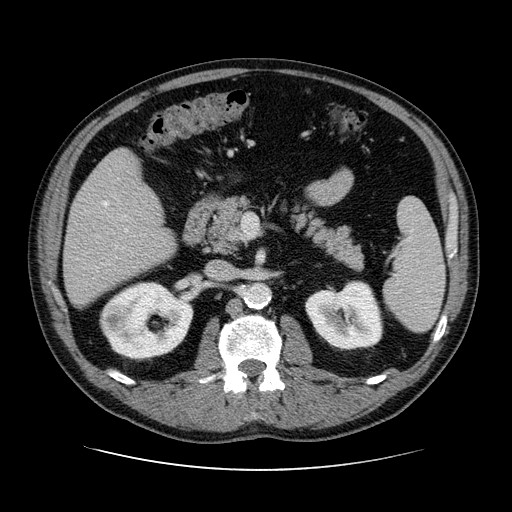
Picture 1: Contrast-enhanced CT, axial slice, soft-tissue window (W 350, L 50).
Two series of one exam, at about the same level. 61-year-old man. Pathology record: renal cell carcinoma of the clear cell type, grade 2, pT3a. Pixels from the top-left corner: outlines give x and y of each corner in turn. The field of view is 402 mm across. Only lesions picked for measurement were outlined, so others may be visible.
A mass in the right kidney is seen (24 × 21 mm, averaging 90 HU); <outline>113 305 121 305 126 307 129 314 128 326 118 333 108 332 104 323 105 312 109 306</outline>.
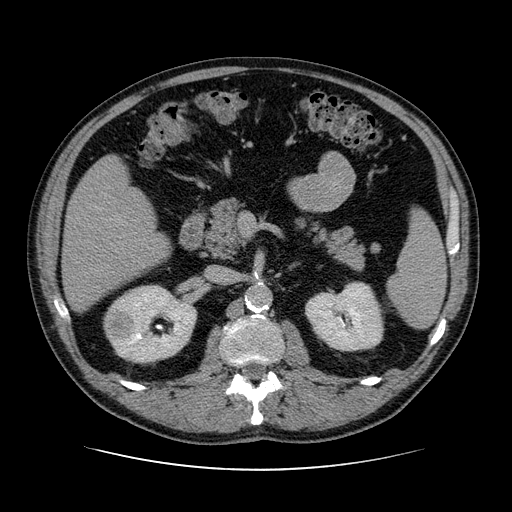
Picture 2: Contrast-enhanced CT (delayed phase), axial slice, soft-tissue window (W 350, L 50).
A mass in the right kidney is seen (25 × 25 mm, averaging 70 HU); <outline>115 309 122 309 129 311 133 316 134 326 132 333 128 337 121 339 114 339 107 334 105 329 105 319 108 312</outline>.
Mean attenuation of the mass in the right kidney: 90 HU on picture 1 and 70 HU on picture 2 (delayed phase).